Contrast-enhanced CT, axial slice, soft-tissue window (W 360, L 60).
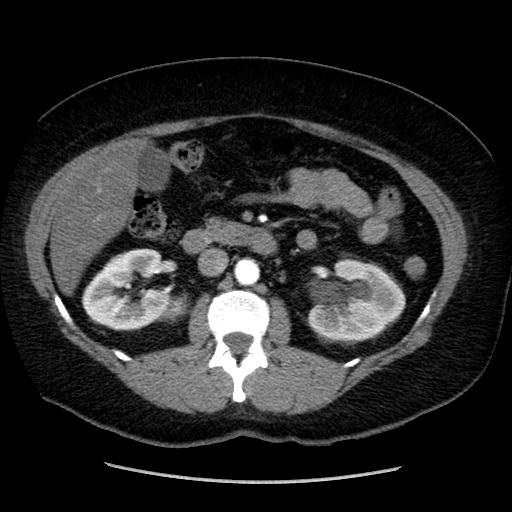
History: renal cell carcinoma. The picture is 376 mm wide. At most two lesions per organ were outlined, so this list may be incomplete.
- Mass in the right kidney: 3.6 × 2.3 cm, mean 85 HU